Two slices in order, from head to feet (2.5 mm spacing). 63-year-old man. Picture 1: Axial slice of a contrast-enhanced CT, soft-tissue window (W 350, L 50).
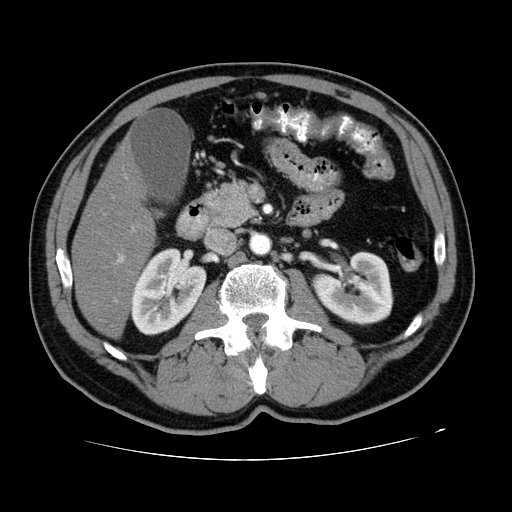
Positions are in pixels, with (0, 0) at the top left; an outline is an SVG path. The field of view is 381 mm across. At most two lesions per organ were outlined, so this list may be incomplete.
Selected for measurement: The picture shows a tumor in the head of the pancreas, 1.6 cm in long axis, about 80 HU; outline M224 188L232 190L235 196L232 203L225 206H220L216 203L214 197L217 191Z.
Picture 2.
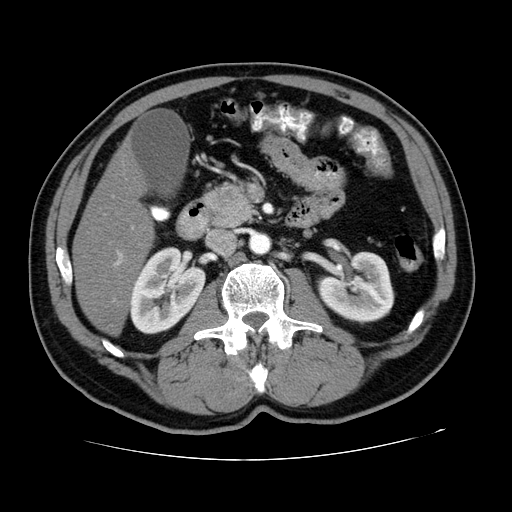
A tumor in the head of the pancreas is seen (1.9 × 1.6 cm, mean 80 HU); outline M221 187H230L238 193V200L230 207L219 209L215 205V193Z.
Tissue diagnosis of the tumor in the head of the pancreas: ductal adenocarcinoma of the pancreas.